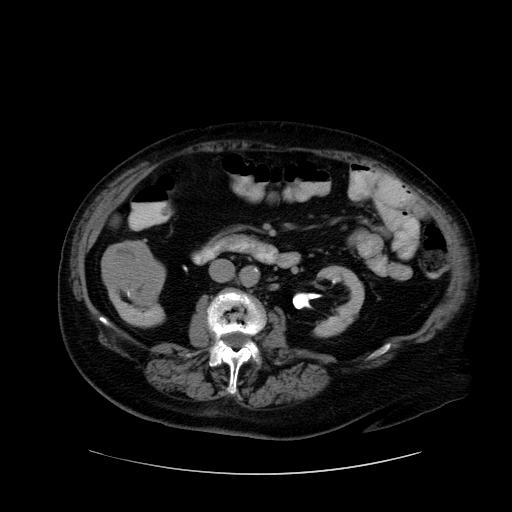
Picture 1: Axial slice of a contrast-enhanced CT (delayed phase), soft-tissue window (W 400, L 90).
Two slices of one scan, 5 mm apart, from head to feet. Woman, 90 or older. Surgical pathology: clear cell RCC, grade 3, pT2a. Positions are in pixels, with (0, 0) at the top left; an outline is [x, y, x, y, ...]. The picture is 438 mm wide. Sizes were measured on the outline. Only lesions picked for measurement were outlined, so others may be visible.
- Tumor in the right kidney: 61 × 47 mm, averaging 75 HU; outline [130, 240, 140, 241, 163, 268, 162, 286, 149, 305, 137, 305, 124, 291, 108, 289, 101, 271, 101, 258, 110, 245]
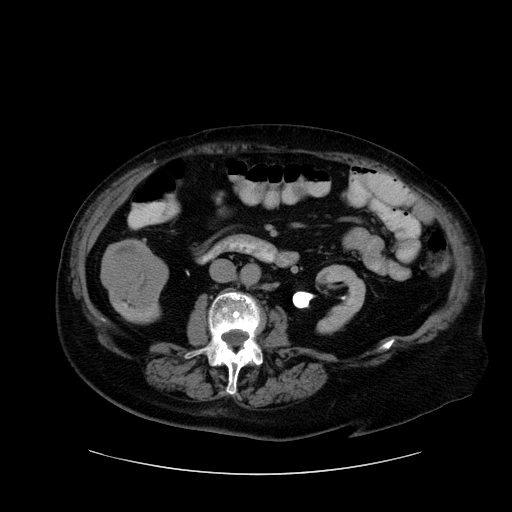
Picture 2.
- Tumor in the right kidney: 62 × 54 mm, about 75 HU; outline [125, 240, 141, 241, 161, 259, 167, 270, 162, 291, 144, 309, 114, 302, 102, 282, 104, 255, 115, 243]